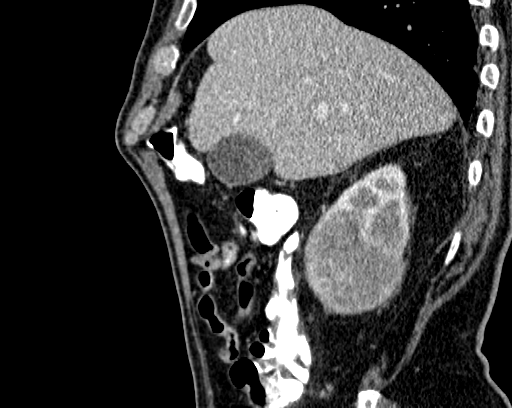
Sagittal reformat of a venous-phase CT, soft-tissue window (W 360, L 60).
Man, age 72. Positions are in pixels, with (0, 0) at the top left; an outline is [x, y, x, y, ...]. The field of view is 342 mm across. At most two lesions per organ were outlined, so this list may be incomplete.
The region outlined for the tumor in the right kidney is seen (8.7 × 6.8 cm, about 85 HU); outline [386, 201, 398, 201, 398, 214, 408, 223, 408, 232, 401, 259, 402, 272, 392, 292, 376, 308, 359, 314, 339, 314, 327, 310, 314, 294, 304, 271, 306, 241, 313, 226, 340, 208, 373, 216].
The tumor in the right kidney proved to be clear cell renal cell carcinoma.